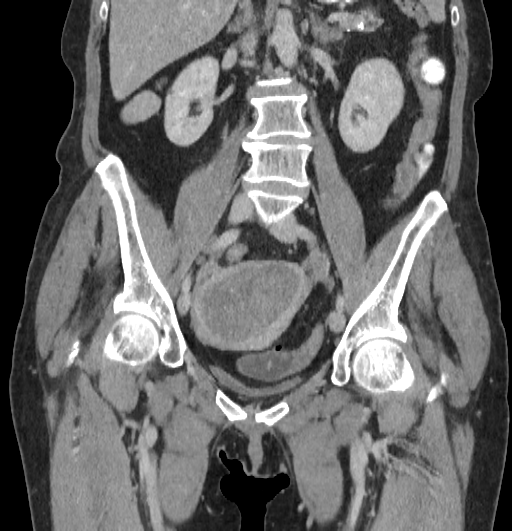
TECHNIQUE: Coronal reformat of a contrast-enhanced CT (venous phase), soft-tissue window (W 400, L 40).
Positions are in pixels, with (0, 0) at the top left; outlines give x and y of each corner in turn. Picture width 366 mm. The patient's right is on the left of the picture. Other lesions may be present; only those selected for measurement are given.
FINDINGS: The uterus with the tumor inside it is seen (90 × 66 mm, about 60 HU); <outline>249 260 286 260 294 262 302 269 310 291 287 328 270 347 263 350 225 350 207 345 198 339 194 325 193 290 204 284 211 275 221 269</outline>.
IMPRESSION: Tissue diagnosis of the tumor in the uterus: endometrioid adenocarcinoma of the endometrium.